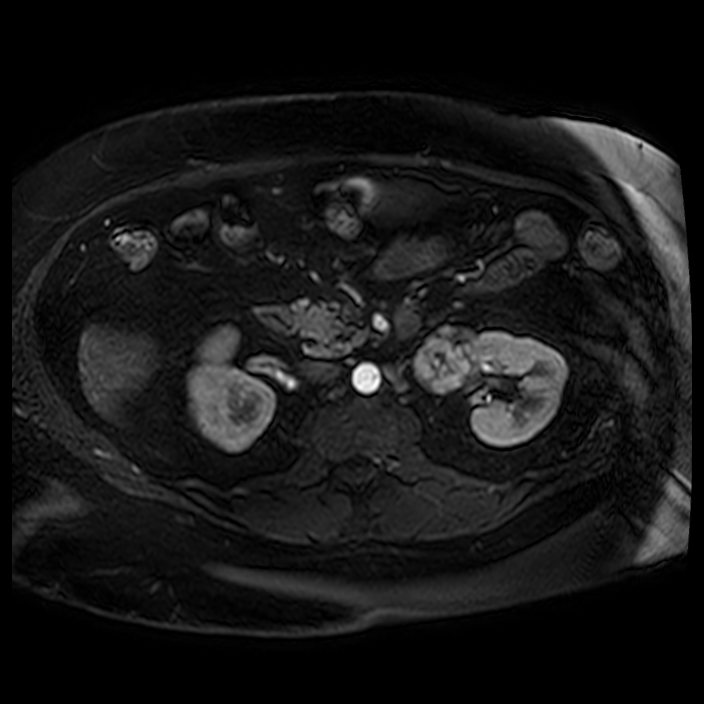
Picture 1: Axial slice of a post-contrast fat-suppressed T1-weighted MRI.
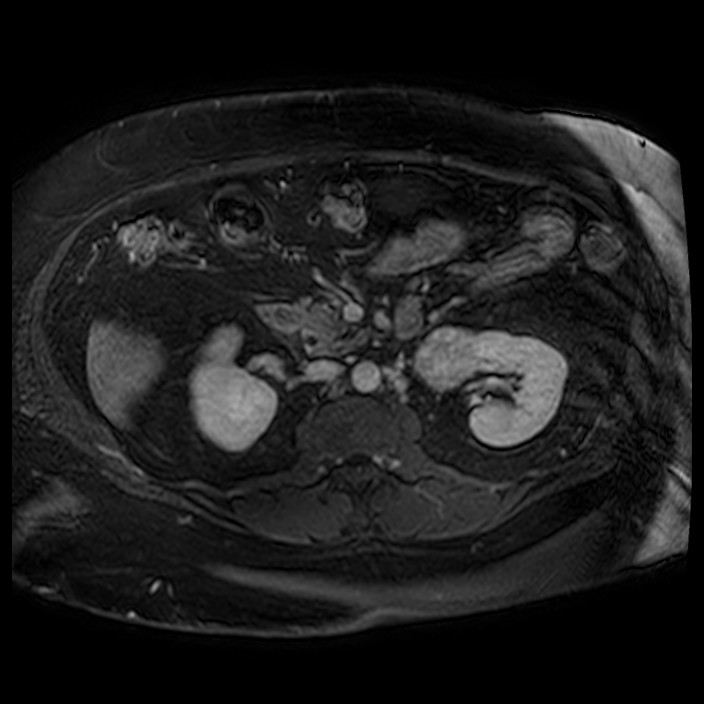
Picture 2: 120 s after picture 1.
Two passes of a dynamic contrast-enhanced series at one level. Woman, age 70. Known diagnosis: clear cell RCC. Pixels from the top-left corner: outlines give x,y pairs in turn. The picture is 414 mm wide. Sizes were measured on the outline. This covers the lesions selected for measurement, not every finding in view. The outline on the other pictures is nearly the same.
- Left renal mass: 4.2 × 3.4 cm; outline (447,326,459,327,475,334,480,342,480,351,472,369,462,381,450,388,438,389,428,384,419,376,415,368,415,358,427,335)
Signal of the left renal mass, relative to picture 1: 1.2× on picture 2.